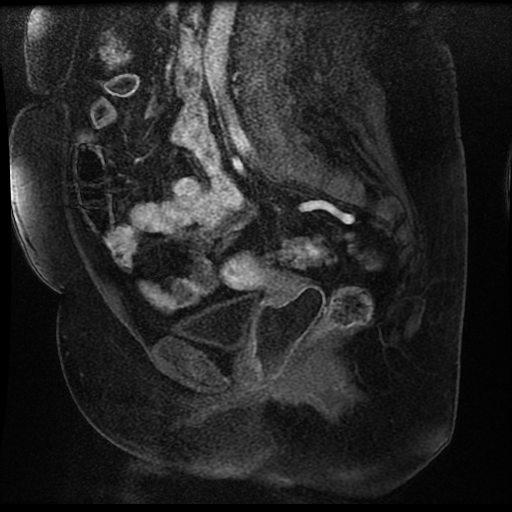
Picture 1: Post-contrast fat-suppressed T1-weighted MRI, sagittal slice.
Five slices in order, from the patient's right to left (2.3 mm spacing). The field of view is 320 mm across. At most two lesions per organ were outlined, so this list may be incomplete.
FINDINGS: Uterus with the tumor inside it: 34 × 24 mm.
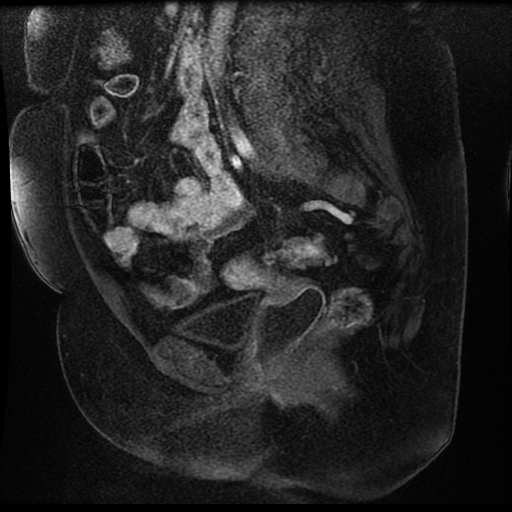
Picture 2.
FINDINGS: Uterus with the tumor inside it: 33 mm in long axis.
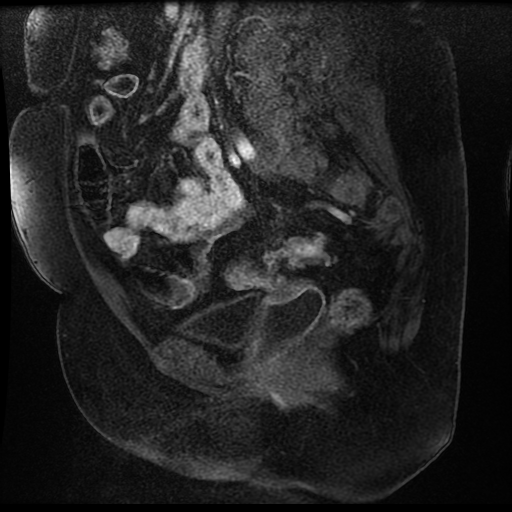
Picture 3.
FINDINGS: Uterus: 27 × 18 mm.
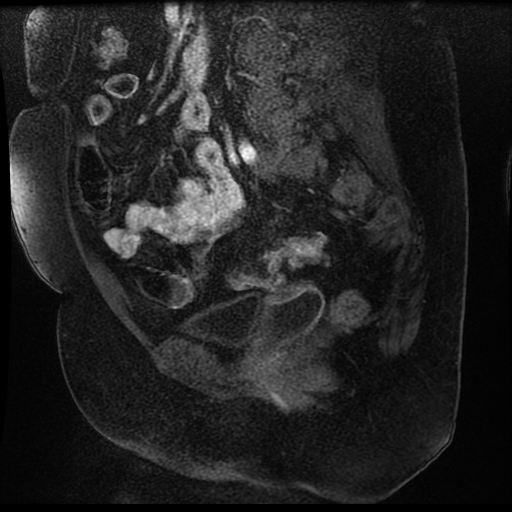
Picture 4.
FINDINGS: Edge of the uterus: 23 × 12 mm.
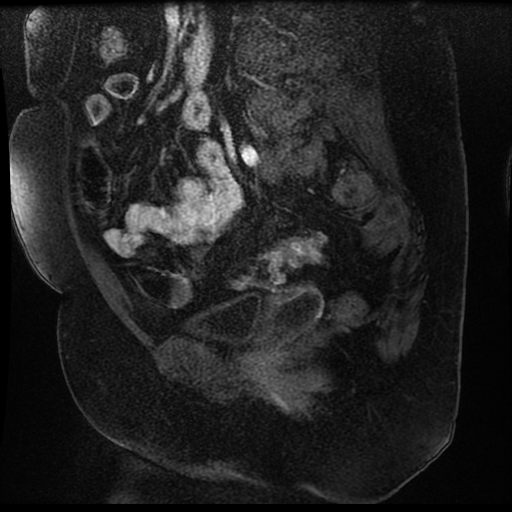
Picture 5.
FINDINGS: Edge of the uterus: 15 mm in long axis.
IMPRESSION: Tissue diagnosis of the tumor in the uterus: endometrioid adenocarcinoma of the endometrium.